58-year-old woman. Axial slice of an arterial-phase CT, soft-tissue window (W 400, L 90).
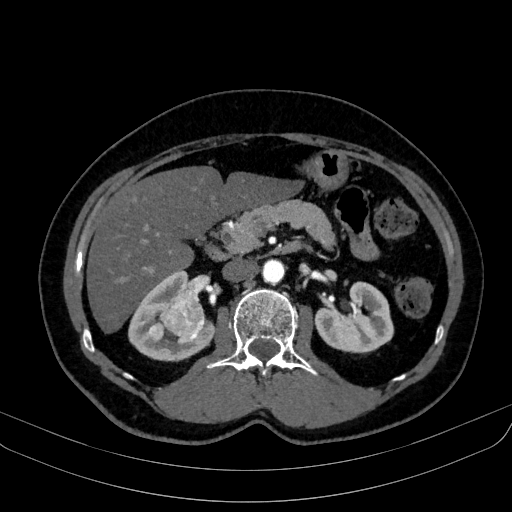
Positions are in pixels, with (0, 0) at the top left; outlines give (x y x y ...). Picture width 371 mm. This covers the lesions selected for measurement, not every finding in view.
FINDINGS: A right renal mass is seen (3.1 cm in long axis, about 150 HU); outline (186 295 191 295 197 298 203 311 203 324 201 329 194 334 185 336 175 334 169 331 164 323 165 311 168 305 177 298).